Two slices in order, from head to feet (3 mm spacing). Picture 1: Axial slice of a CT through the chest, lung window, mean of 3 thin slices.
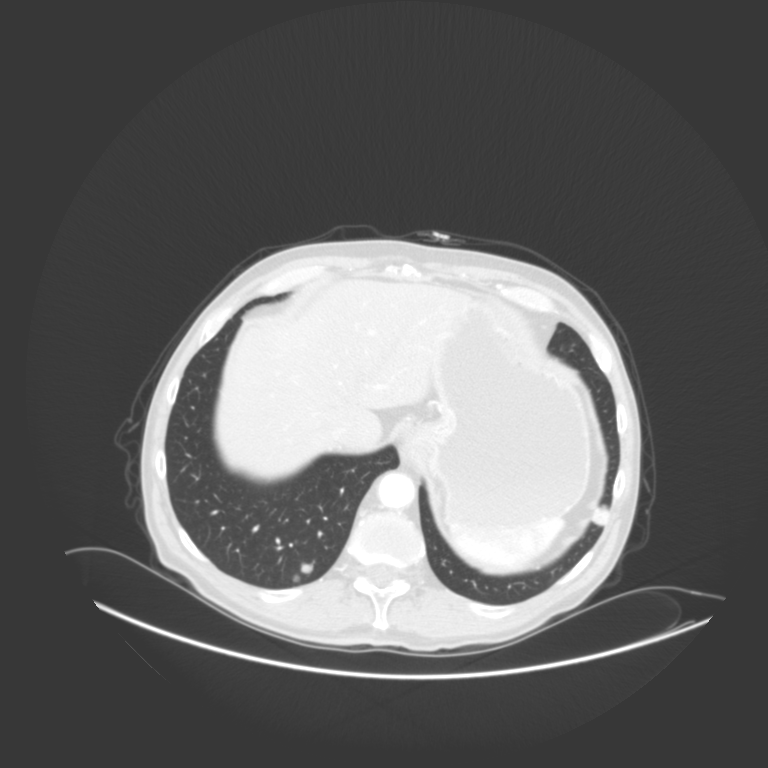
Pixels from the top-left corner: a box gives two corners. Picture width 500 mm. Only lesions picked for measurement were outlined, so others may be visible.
- Lesion in the left lung: 1.3 × 1.1 cm; box x1=593 y1=506 x2=610 y2=525
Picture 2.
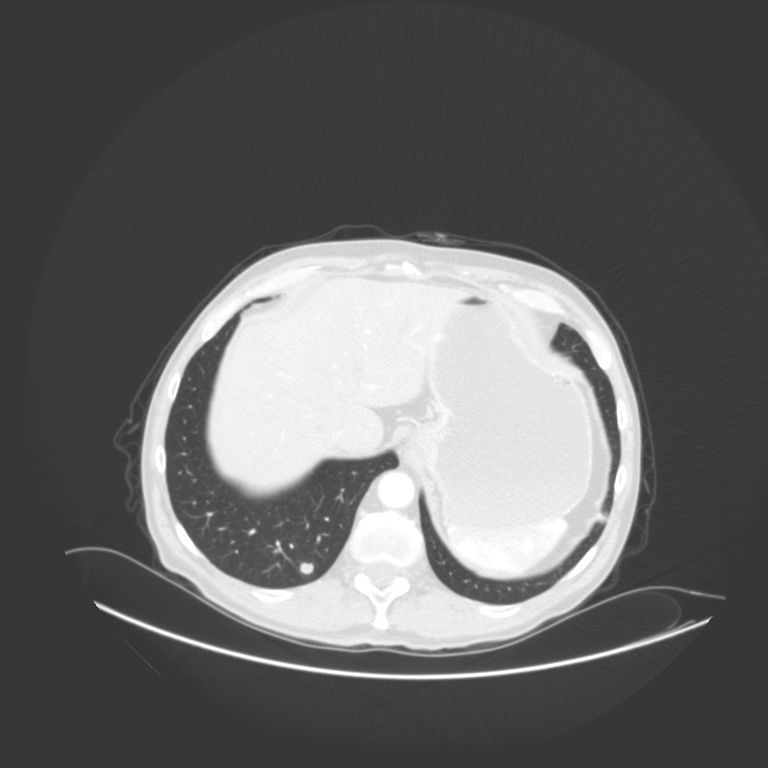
- Edge of the lesion in the left lung: 0.7 × 0.5 cm; box x1=597 y1=514 x2=606 y2=521